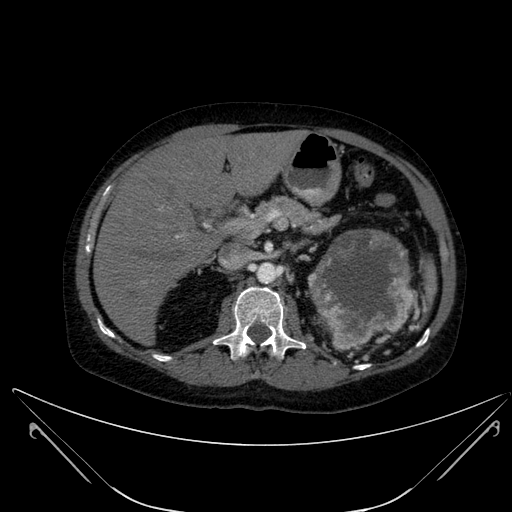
Picture 1: Axial slice of a contrast-enhanced CT, soft-tissue window (W 450, L 110), mean of 3 thin slices.
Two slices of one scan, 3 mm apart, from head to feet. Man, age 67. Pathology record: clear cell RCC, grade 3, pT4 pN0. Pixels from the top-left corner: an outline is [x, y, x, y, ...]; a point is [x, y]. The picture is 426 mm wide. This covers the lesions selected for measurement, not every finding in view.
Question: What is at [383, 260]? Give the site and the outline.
Answer: Left renal mass, 106 × 89 mm, mean 50 HU; outline [357, 229, 378, 229, 396, 238, 406, 250, 413, 296, 412, 306, 405, 321, 399, 328, 376, 332, 358, 349, 341, 350, 335, 346, 318, 317, 308, 280, 324, 253, 342, 234].
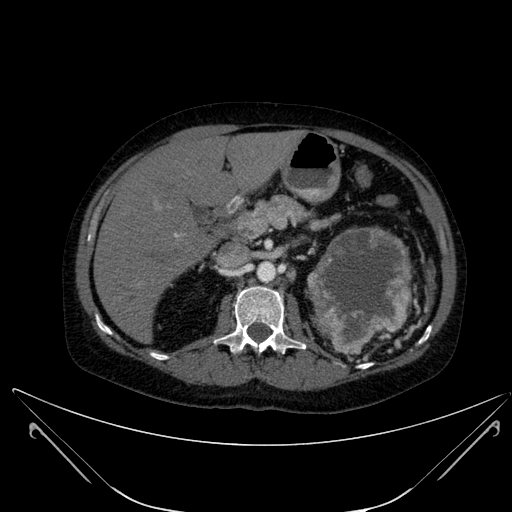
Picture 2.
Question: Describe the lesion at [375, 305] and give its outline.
Answer: Left renal mass, 110 × 90 mm, about 50 HU; outline [379, 227, 397, 236, 407, 249, 411, 266, 411, 307, 400, 328, 393, 331, 383, 329, 377, 331, 358, 354, 341, 353, 334, 349, 328, 339, 321, 335, 315, 326, 315, 311, 307, 286, 307, 278, 331, 240, 351, 228].